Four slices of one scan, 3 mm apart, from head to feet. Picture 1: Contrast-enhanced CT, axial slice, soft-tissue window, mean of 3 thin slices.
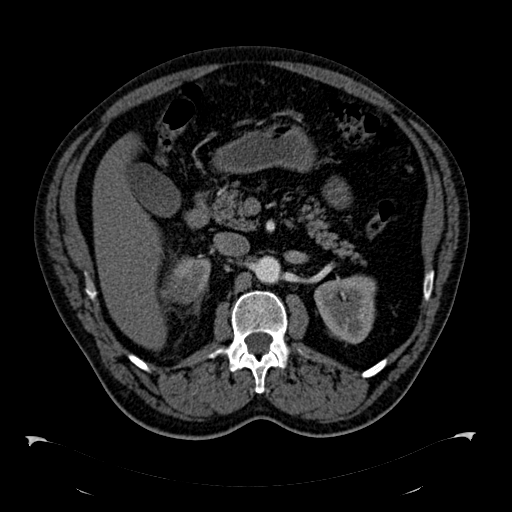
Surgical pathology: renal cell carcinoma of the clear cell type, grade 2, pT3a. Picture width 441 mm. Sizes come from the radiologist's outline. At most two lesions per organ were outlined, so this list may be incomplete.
FINDINGS: The edge of the right renal mass is seen (4.0 × 3.4 cm).
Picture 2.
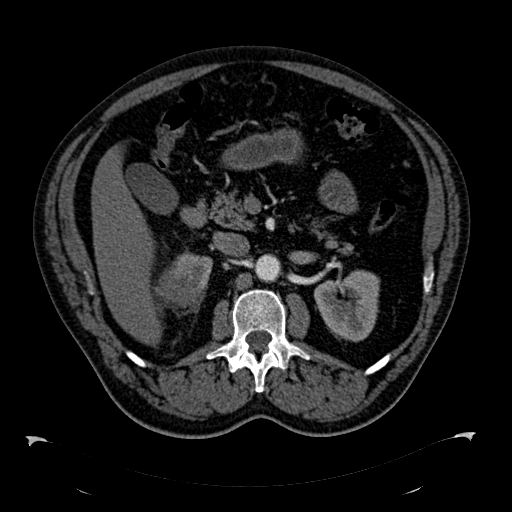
FINDINGS: Outer part of the right renal mass: 5.4 cm in long axis.
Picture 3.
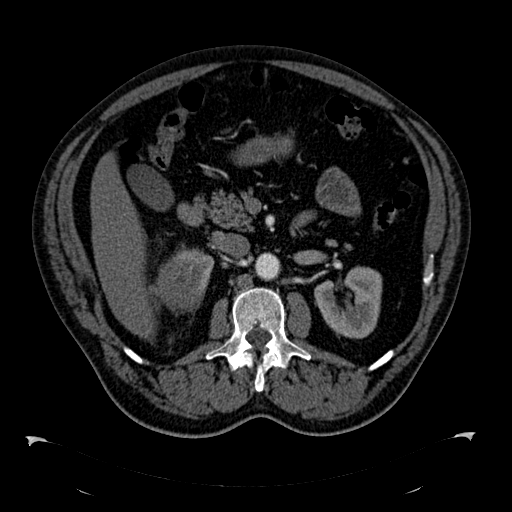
FINDINGS: The edge of the right renal mass is seen (6.0 × 4.5 cm).
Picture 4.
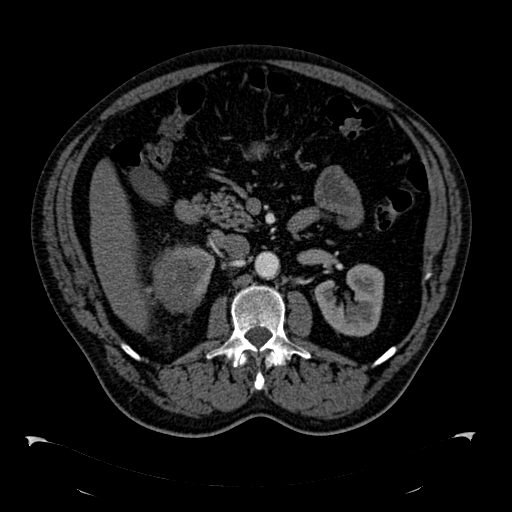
FINDINGS: The picture shows a right renal mass, 6.2 cm in long axis.